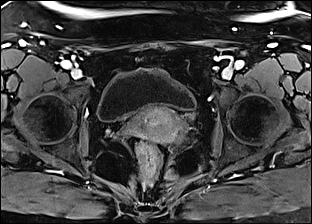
Post-contrast fat-suppressed T1-weighted MRI, axial slice.
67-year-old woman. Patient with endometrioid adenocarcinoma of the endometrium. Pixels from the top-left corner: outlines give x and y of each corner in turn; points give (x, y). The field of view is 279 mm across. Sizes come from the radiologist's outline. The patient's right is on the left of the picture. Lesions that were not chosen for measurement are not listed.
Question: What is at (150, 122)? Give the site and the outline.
Answer: Outer part of the uterus, 29 × 23 mm; <outline>154 107 162 108 172 115 173 125 167 131 156 132 149 130 143 124 143 114 146 110</outline>.